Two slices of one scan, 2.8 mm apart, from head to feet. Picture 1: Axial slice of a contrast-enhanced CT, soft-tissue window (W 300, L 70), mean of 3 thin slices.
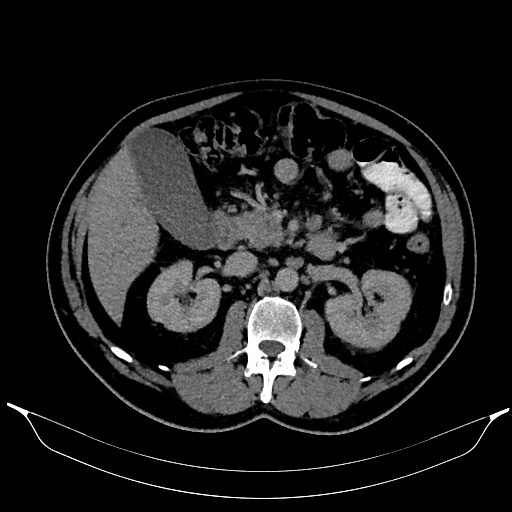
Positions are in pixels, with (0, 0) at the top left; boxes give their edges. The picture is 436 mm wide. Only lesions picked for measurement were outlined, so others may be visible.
FINDINGS: The outer part of the tumor in the head of the pancreas is seen (0.9 cm in long axis); box (left=264, top=218, right=273, bottom=226).
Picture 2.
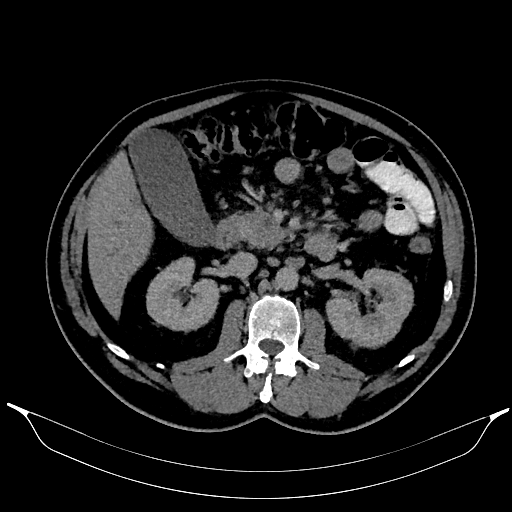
FINDINGS: Tumor in the head of the pancreas: 2.1 × 1.3 cm, about 40 HU; box (left=255, top=211, right=277, bottom=229).
IMPRESSION: Tissue diagnosis of the tumor in the head of the pancreas: ductal adenocarcinoma of the pancreas.